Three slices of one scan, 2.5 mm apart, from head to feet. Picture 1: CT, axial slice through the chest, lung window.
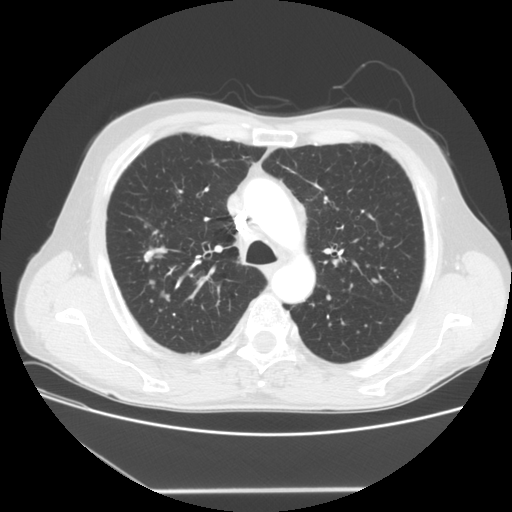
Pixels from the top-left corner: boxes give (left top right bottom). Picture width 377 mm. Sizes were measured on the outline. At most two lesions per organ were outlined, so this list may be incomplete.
The picture shows a right pulmonary lesion, 12 mm in long axis; box (144 247 158 260).
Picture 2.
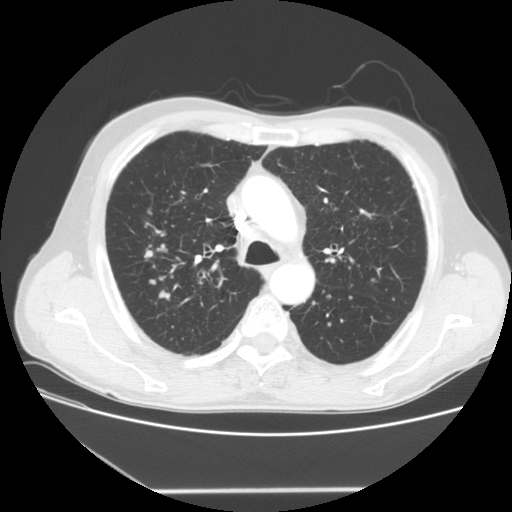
Outer part of the right pulmonary lesion: 7 × 6 mm; box (144 250 152 257).
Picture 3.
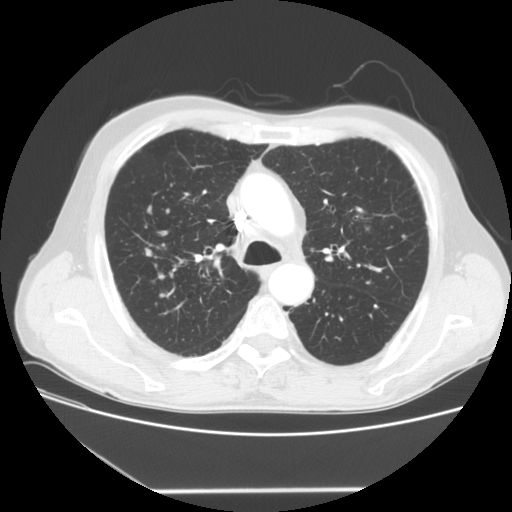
Outer part of the right pulmonary lesion: 7 × 5 mm; box (145 248 151 256).